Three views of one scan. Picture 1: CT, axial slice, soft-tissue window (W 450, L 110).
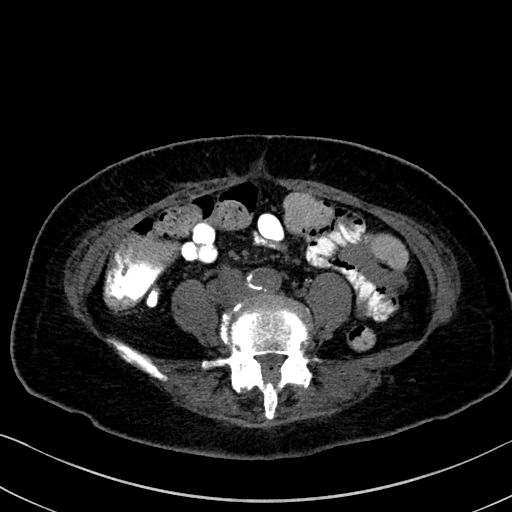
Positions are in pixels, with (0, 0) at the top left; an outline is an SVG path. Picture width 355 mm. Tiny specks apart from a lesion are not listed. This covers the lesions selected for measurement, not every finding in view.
Selected for measurement:
- Right retroperitoneal lymph node: 3.0 × 2.2 cm, averaging 40 HU; outline M226 268H236L243 271L244 288L236 302L221 303L209 298L206 291V284Z
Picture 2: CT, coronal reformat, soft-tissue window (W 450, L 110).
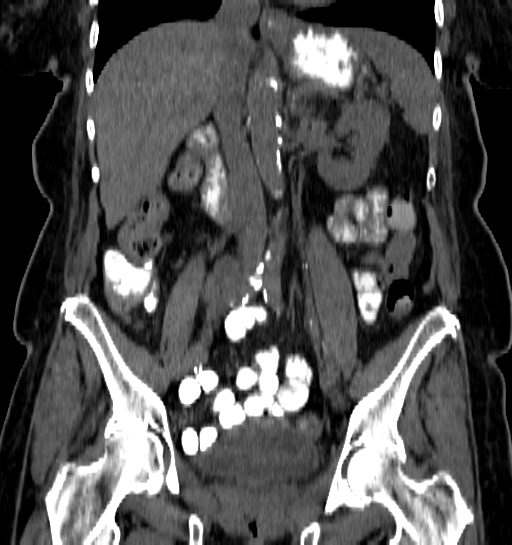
| Finding | Details | Position |
|---|---|---|
| Right retroperitoneal lymph node | 3.7 × 2.4 cm, about 40 HU | outline M223 255H230L238 261L244 279L221 291L220 296L215 301L207 302L204 300L202 292L204 282L208 273L214 270L215 260Z |
| Edge of the left iliac lymph node | 1.0 cm in short axis | outline M337 394H343L346 399L347 405L338 410L332 409L329 404L331 399Z |
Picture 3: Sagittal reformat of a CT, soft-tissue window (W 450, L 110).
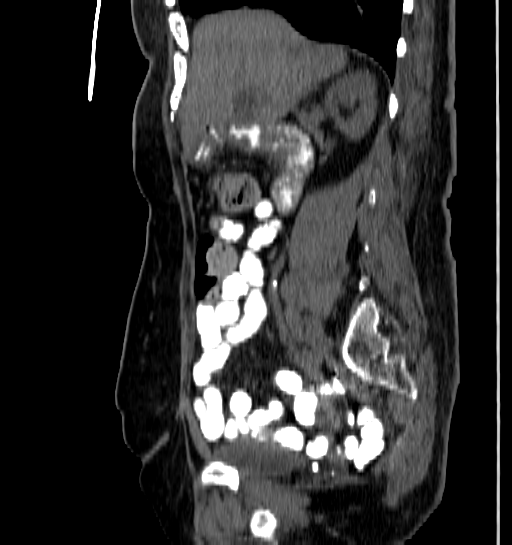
| Finding | Details | Position |
|---|---|---|
| Right retroperitoneal lymph node | 2.7 × 1.8 cm, about 45 HU | outline M287 273H291L297 279L303 282L307 291L305 296L311 300L309 305L307 306H298L292 302H287L284 301L282 297L280 289V283L282 278Z |
| Edge of the uterus | 3.0 cm in long axis | outline M323 398L331 399L339 421V426L335 434L334 439L332 440L328 439L316 425V412L320 399Z |
In three dimensions the right retroperitoneal lymph node is 3.0 × 2.2 cm across and 3.6 cm from top to bottom, with a volume near 12 mL.